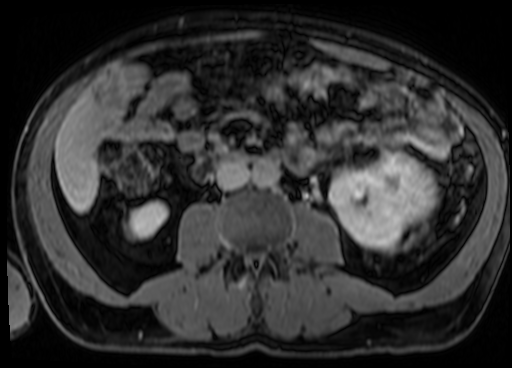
Axial slice of a post-contrast fat-suppressed T1-weighted MRI.
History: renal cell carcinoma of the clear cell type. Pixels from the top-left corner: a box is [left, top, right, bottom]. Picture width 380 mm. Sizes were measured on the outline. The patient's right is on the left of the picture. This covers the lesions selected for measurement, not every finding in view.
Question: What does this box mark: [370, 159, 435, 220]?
Answer: Outer part of the mass in the left kidney, 5.3 cm in long axis.